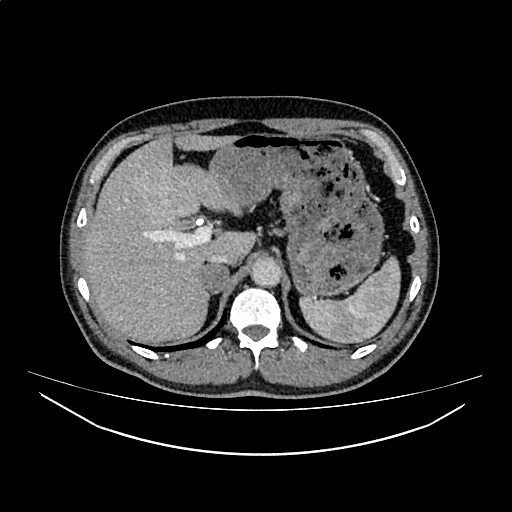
Picture 1: Contrast-enhanced CT, axial slice, soft-tissue window (W 350, L 50).
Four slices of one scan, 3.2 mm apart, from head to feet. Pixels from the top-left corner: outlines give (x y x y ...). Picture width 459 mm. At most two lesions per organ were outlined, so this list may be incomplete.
The picture shows a mass in the right adrenal gland, 28 × 24 mm, mean 50 HU; outline (208 264 221 265 226 267 228 271 228 282 224 288 219 290 209 290 201 285 199 280 200 270).
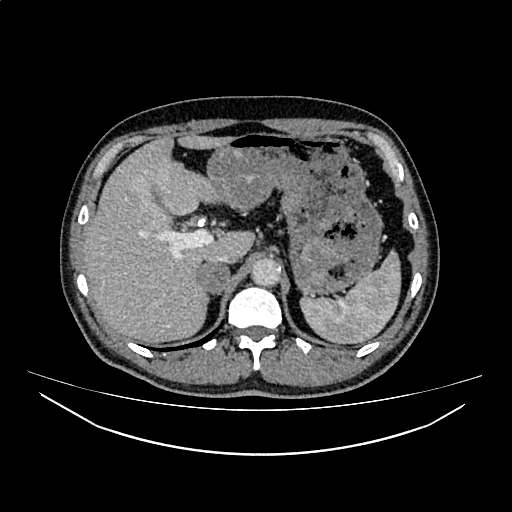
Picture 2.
Mass in the right adrenal gland: 31 × 27 mm, about 50 HU; outline (213 262 222 264 228 269 229 278 228 283 221 290 215 292 211 292 203 289 199 285 196 279 196 274 202 265 207 263).
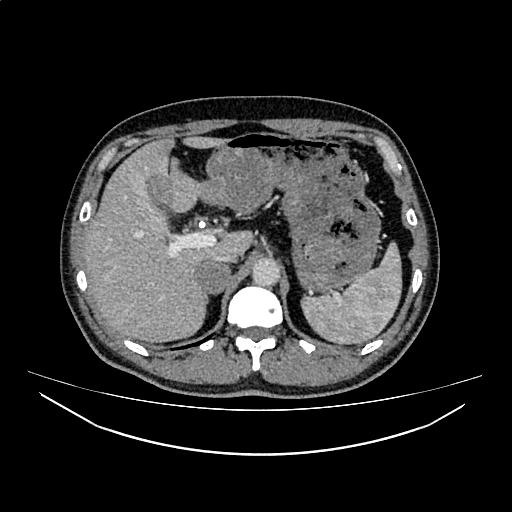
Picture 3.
The picture shows a mass in the right adrenal gland, 33 × 30 mm, averaging 50 HU; outline (210 260 215 260 225 264 230 271 230 280 229 282 221 291 215 293 207 293 201 290 197 285 195 279 195 271 197 266 201 263).
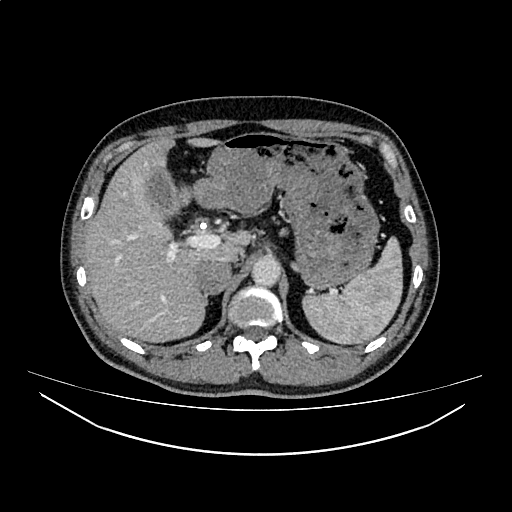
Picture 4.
The picture shows a mass in the right adrenal gland, 35 × 32 mm, about 55 HU; outline (208 259 215 259 225 262 229 266 231 273 230 280 227 287 221 291 213 294 208 294 197 287 193 273 195 266 198 262).